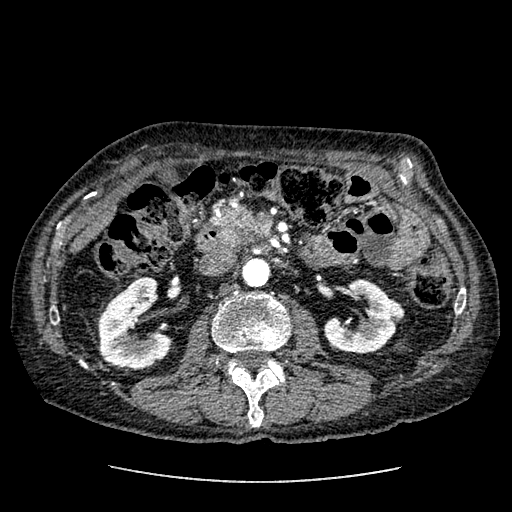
Picture 1: Contrast-enhanced CT (arterial phase), axial slice, soft-tissue window.
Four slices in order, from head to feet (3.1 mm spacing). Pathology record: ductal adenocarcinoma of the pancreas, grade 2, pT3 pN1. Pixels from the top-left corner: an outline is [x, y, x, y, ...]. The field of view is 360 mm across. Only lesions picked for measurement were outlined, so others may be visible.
FINDINGS: The picture shows a pancreatic head mass, 3.1 × 2.0 cm; outline [229, 208, 241, 208, 247, 210, 258, 228, 258, 239, 253, 243, 246, 243, 242, 241, 237, 233, 222, 229, 220, 223, 224, 210].
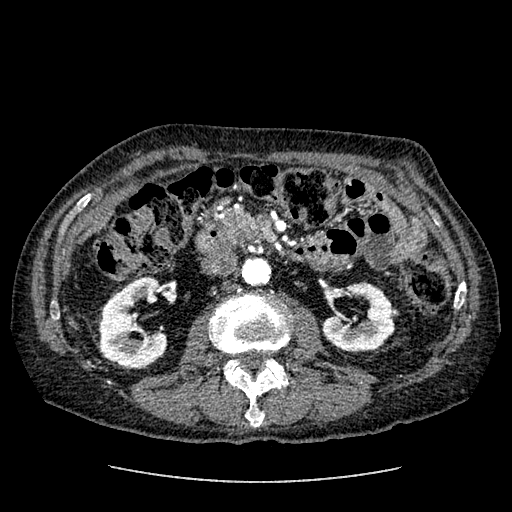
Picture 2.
FINDINGS: A pancreatic head mass is seen (2.5 × 2.0 cm); outline [236, 210, 243, 210, 248, 212, 255, 222, 254, 235, 246, 239, 232, 237, 222, 226, 223, 217, 225, 214].
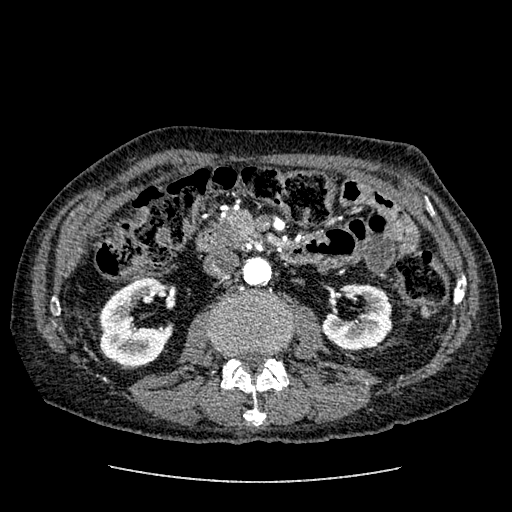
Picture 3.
FINDINGS: Edge of the pancreatic head mass: 2.2 × 1.6 cm; outline [235, 210, 249, 211, 255, 228, 254, 233, 250, 236, 244, 236, 231, 227, 227, 219, 230, 212].
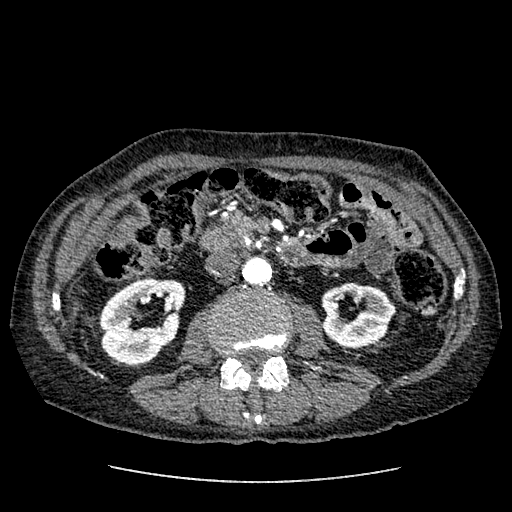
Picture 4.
FINDINGS: Edge of the pancreatic head mass: 1.8 × 1.2 cm; outline [234, 212, 239, 212, 251, 217, 253, 222, 252, 228, 246, 231, 241, 231, 236, 229, 230, 221, 230, 214].